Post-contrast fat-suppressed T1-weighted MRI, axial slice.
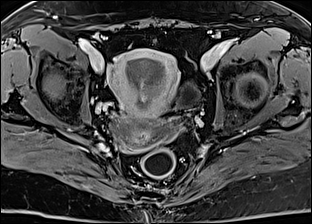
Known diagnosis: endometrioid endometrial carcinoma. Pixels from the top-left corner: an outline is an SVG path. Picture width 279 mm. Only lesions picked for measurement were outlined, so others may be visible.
The picture shows the uterus (wall and tumor together), 6.8 × 5.9 cm; outline M152 49L174 58L178 75L160 113L153 120L141 123L125 113L110 85L109 72L124 52Z.